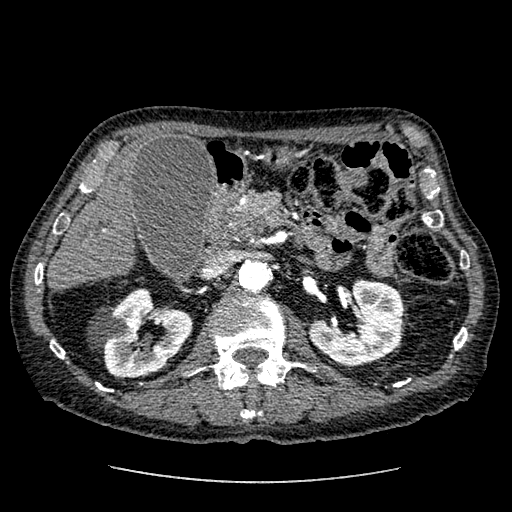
Picture 1: Arterial-phase CT, axial slice, soft-tissue window (W 350, L 50).
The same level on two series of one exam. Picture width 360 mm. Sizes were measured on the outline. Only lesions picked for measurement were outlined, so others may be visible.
Selected for measurement: The picture shows a tumor in the head of the pancreas, 3.8 × 2.8 cm, about 65 HU.
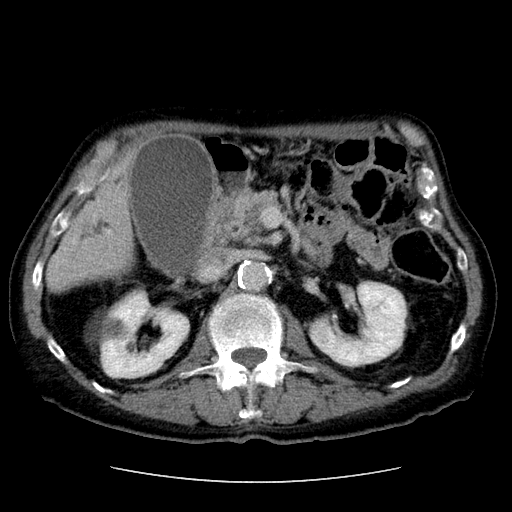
Picture 2: Contrast-enhanced CT (venous phase), axial slice, soft-tissue window (W 300, L 70).
Tumor in the head of the pancreas: 3.3 cm in long axis, mean 75 HU.
The tumor in the head of the pancreas measures 65 HU on picture 1 (arterial phase) and 75 HU on picture 2 (venous phase).
The tumor in the head of the pancreas proved to be ductal adenocarcinoma of the pancreas.